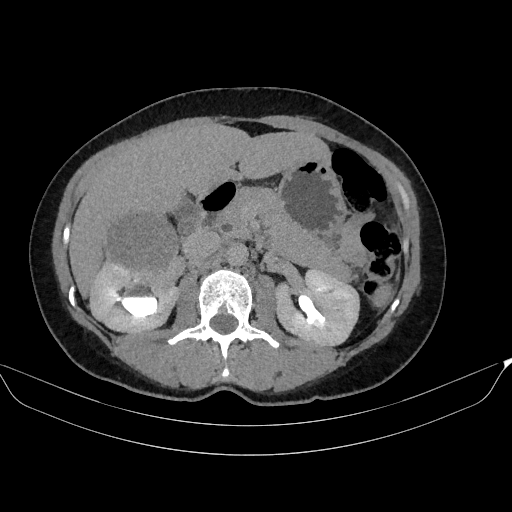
Delayed-phase CT, axial slice, soft-tissue window (W 350, L 50).
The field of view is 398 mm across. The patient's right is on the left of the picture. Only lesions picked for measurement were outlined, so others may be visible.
A tumor in the right kidney is seen (6.0 × 5.4 cm, about 45 HU).
Pathology of the tumor in the right kidney: clear cell RCC.